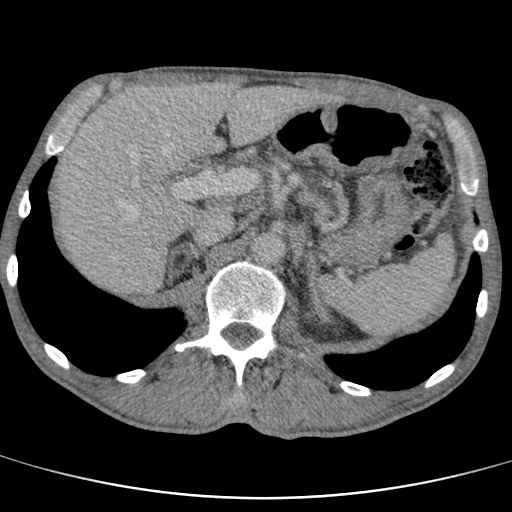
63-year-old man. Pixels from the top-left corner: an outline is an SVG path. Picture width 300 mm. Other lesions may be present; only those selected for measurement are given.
- Retroperitoneal lymph node: 9 mm in short axis; outline M319 197H325L328 206L327 219L322 224H315L314 206Z
CT, axial slice, soft-tissue window.